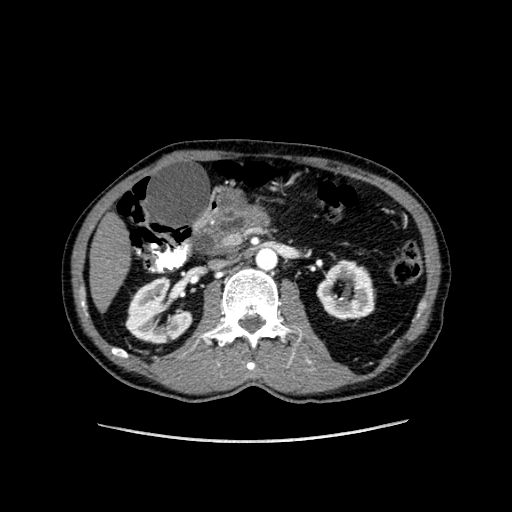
Picture 1: Axial slice of a contrast-enhanced CT (arterial phase), soft-tissue window (W 350, L 50). 409 mm wide.
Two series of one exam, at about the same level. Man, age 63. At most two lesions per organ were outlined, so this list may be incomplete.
Measured lesions:
- Edge of the pancreatic mass: 29 × 8 mm
- Mass in the pancreas: 29 × 26 mm, about 35 HU
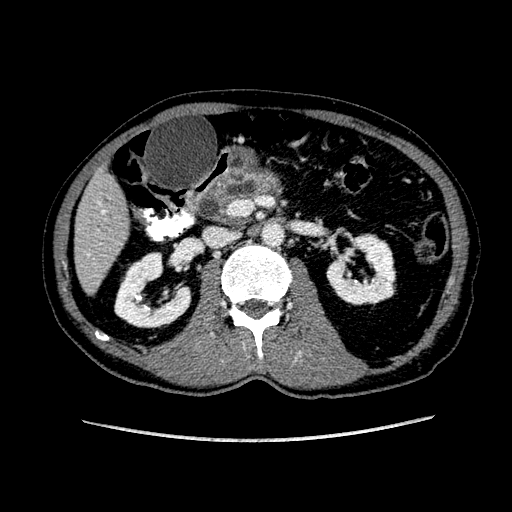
Picture 2: Venous-phase CT, axial slice, soft-tissue window (W 300, L 70). 364 mm wide.
- Outer part of the pancreatic mass: 26 × 8 mm
- Mass in the pancreas: 26 × 26 mm, about 45 HU
The mass in the pancreas measures 35 HU on picture 1 (arterial phase) and 45 HU on picture 2 (venous phase).